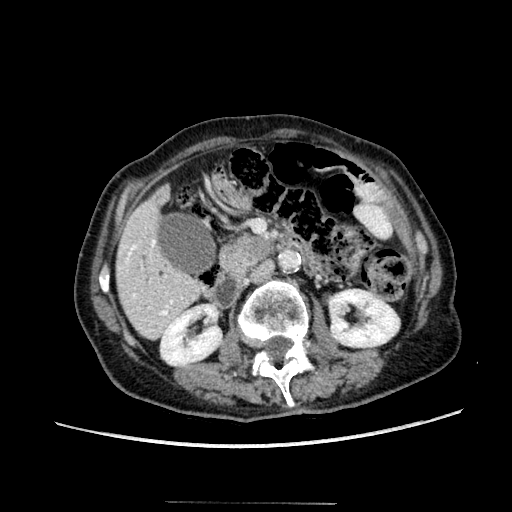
Contrast-enhanced CT (venous phase), axial slice, soft-tissue window.
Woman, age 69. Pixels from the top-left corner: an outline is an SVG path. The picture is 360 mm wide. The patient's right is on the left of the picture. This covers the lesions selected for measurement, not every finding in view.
Mass in the pancreas: 1.7 cm in long axis; outline M254 236L264 237L270 243L268 255L261 259L254 257L249 249V241Z.
Pathology of the mass in the pancreas: ductal adenocarcinoma of the pancreas.